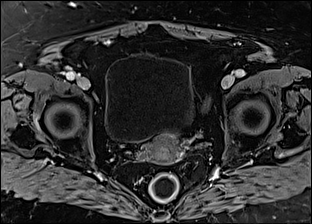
Picture 1: Axial slice of a post-contrast fat-suppressed T1-weighted MRI.
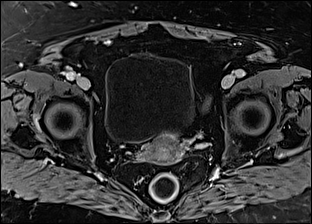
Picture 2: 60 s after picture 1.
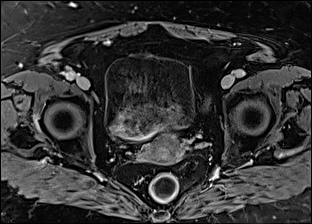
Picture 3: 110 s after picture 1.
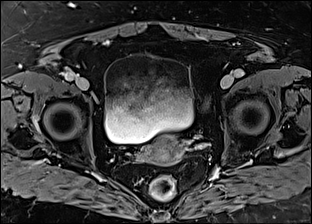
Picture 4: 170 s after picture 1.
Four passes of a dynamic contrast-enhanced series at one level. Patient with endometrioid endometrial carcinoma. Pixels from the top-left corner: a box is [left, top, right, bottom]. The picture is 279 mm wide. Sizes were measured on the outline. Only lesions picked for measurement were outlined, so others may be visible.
[{"finding": "uterus", "details": "28 × 25 mm", "box": "[151, 136, 179, 164]"}]